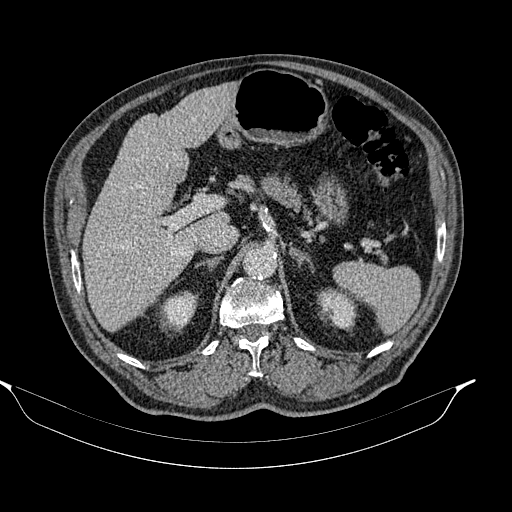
Venous-phase CT, axial slice, soft-tissue window (W 400, L 40).
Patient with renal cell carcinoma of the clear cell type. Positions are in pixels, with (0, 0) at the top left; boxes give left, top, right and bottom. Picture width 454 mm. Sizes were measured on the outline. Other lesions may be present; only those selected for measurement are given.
[{"finding": "left adrenal lesion", "details": "15 × 11 mm, averaging 35 HU", "box": "<box>289 248 303 261</box>"}]